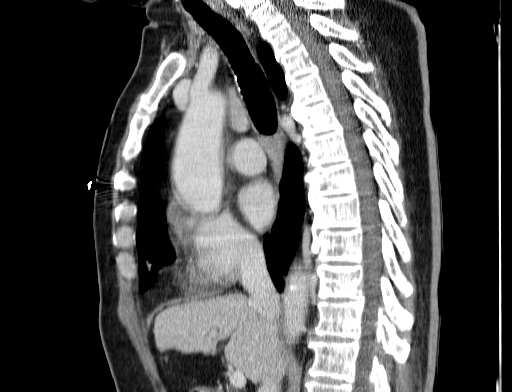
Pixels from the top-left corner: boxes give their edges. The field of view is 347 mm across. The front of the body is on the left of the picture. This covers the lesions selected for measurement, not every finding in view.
A mediastinal lymph node (no. 1) is seen (33 × 12 mm, mean 105 HU); box (left=227, top=87, right=247, bottom=133). Mediastinal lymph node (no. 2): 15 mm in short axis, mean 75 HU; box (left=262, top=136, right=284, bottom=180).
Sagittal reformat of a contrast-enhanced CT, soft-tissue window (W 350, L 50).